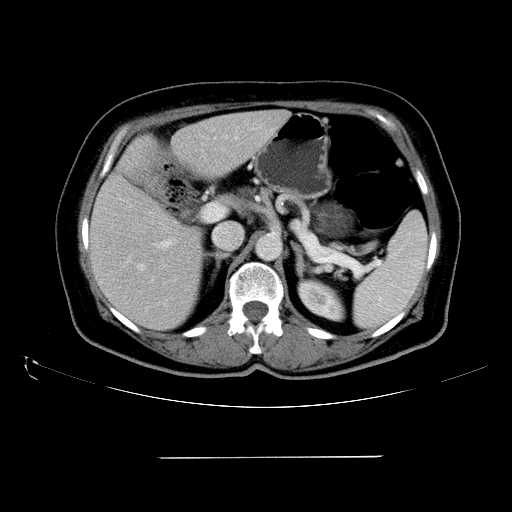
Picture 1: Axial slice of a contrast-enhanced CT, soft-tissue window (W 300, L 70), mean of 3 thin slices.
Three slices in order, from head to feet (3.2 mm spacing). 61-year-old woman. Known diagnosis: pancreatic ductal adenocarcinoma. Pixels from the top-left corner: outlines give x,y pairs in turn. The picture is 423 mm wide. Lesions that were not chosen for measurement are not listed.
FINDINGS: The picture shows the outer part of the mesenteric lymph node, 9 mm in short axis; outline (250,186,254,187,254,191,250,196,246,196,238,193,238,188).
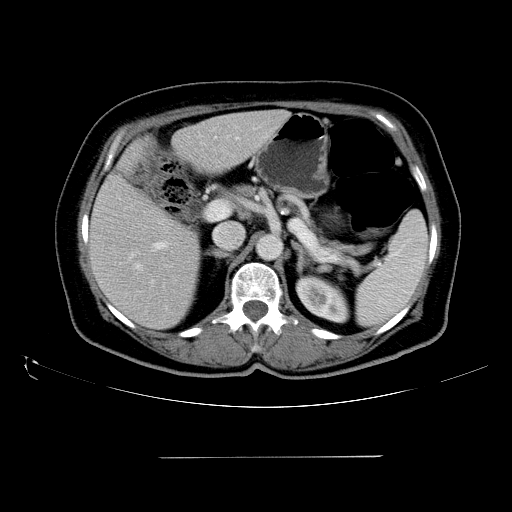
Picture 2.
FINDINGS: The picture shows a mesenteric lymph node, 11 mm in short axis, averaging 75 HU; outline (247,184,254,187,255,191,251,197,247,197,236,192,234,189,234,186).
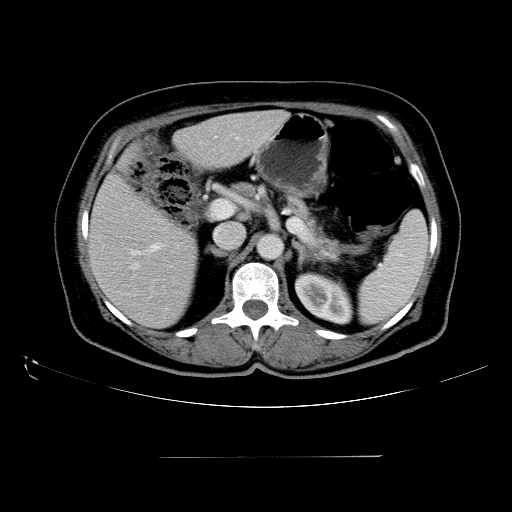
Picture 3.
FINDINGS: A mesenteric lymph node is seen (22 × 12 mm, about 80 HU); outline (239,182,250,183,255,191,254,197,248,198,233,191,231,189,231,185).